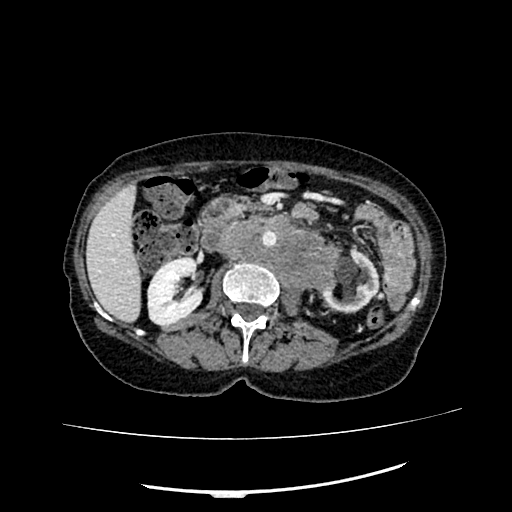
Picture 1: Axial slice of a contrast-enhanced CT, soft-tissue window.
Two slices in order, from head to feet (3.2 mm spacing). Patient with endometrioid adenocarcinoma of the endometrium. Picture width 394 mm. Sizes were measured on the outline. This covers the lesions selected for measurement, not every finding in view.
Selected for measurement: The picture shows a retroperitoneal mass, 93 mm in long axis.
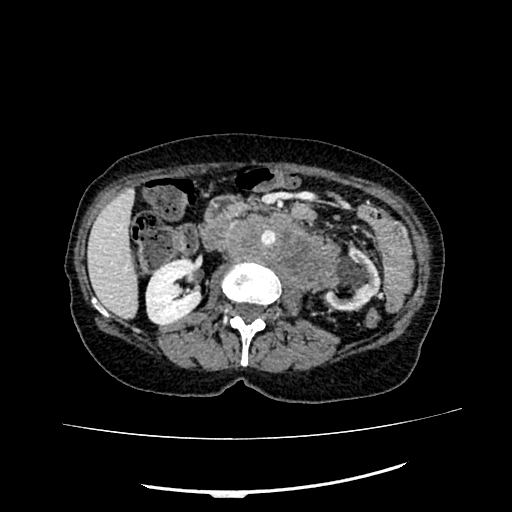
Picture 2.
The picture shows a retroperitoneal mass, 92 × 46 mm.